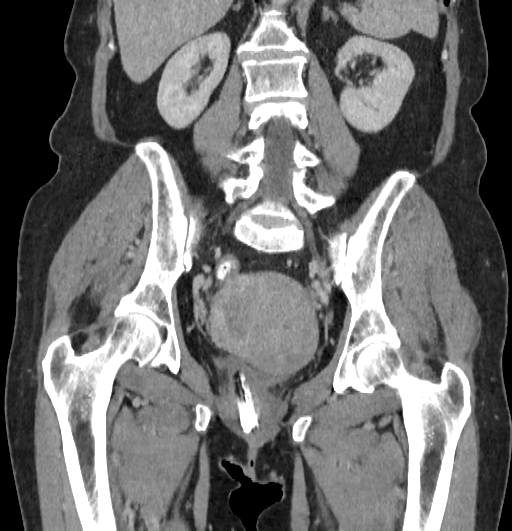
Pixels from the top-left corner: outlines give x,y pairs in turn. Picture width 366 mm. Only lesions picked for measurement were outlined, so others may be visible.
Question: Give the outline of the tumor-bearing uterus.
Answer: Outline (260,271,272,271,290,277,309,293,320,307,314,311,317,326,316,351,305,366,288,375,270,375,237,358,213,341,209,317,218,294,228,279), 82 × 71 mm, mean 70 HU.
Tissue diagnosis of the tumor in the uterus: endometrioid adenocarcinoma of the endometrium.
Contrast-enhanced CT (venous phase), coronal reformat, soft-tissue window (W 400, L 40).